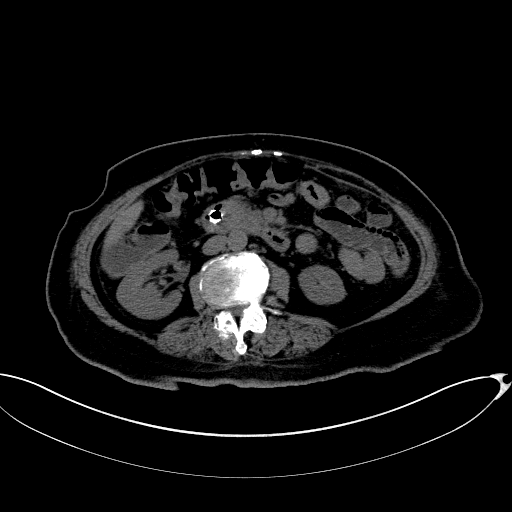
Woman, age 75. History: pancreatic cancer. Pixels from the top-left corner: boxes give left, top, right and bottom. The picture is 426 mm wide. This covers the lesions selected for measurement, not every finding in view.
Mass in the pancreas: 2.4 × 2.0 cm; <box>224 200 250 223</box>.
CT without IV contrast, axial slice, soft-tissue window, mean of 3 thin slices.